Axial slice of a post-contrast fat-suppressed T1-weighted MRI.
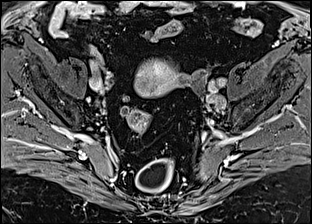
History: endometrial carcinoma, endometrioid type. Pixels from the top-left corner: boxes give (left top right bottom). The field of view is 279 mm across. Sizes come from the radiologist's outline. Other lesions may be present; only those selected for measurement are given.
The edge of the uterus is seen (50 × 36 mm); box (134 57 188 98). Left iliac lymph node: 14 × 12 mm; box (214 95 226 109).